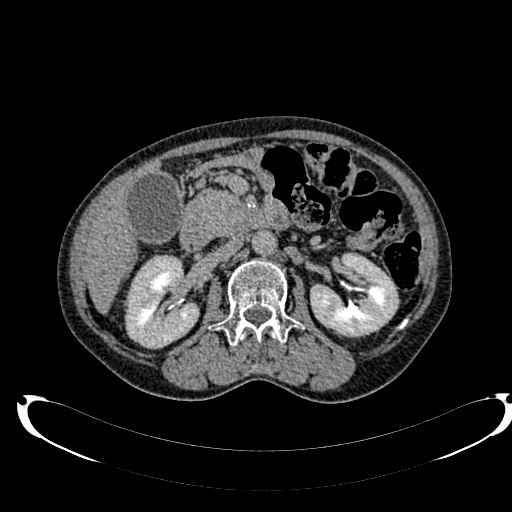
Axial slice of a contrast-enhanced CT, soft-tissue window.
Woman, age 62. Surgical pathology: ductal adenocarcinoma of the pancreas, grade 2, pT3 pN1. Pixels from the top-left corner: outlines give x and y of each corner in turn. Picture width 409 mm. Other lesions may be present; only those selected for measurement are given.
- Tumor in the head of the pancreas: 3.0 × 2.0 cm; <outline>226 191 238 201 243 210 242 221 232 223 222 220 216 216 212 207 212 200 216 192</outline>